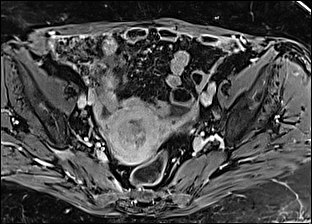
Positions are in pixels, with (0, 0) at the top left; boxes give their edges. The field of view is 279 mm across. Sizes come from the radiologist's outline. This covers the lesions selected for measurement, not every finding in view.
FINDINGS: The uterus with the tumor inside it is seen (58 × 53 mm); box (left=103, top=106, right=167, bottom=164).
IMPRESSION: Pathology of the tumor in the uterus: endometrial carcinoma, endometrioid type.
Post-contrast fat-suppressed T1-weighted MRI, axial slice.